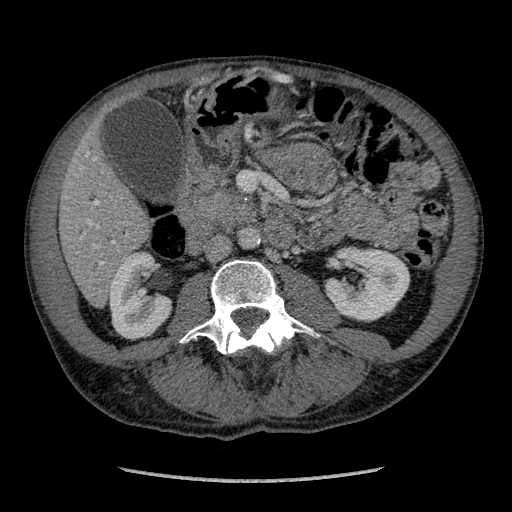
Picture 1: Axial slice of a contrast-enhanced CT (venous phase), soft-tissue window (W 450, L 110).
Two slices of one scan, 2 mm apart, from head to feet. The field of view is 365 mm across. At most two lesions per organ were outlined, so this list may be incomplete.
FINDINGS: A mass in the head of the pancreas is seen (43 × 29 mm, averaging 95 HU).
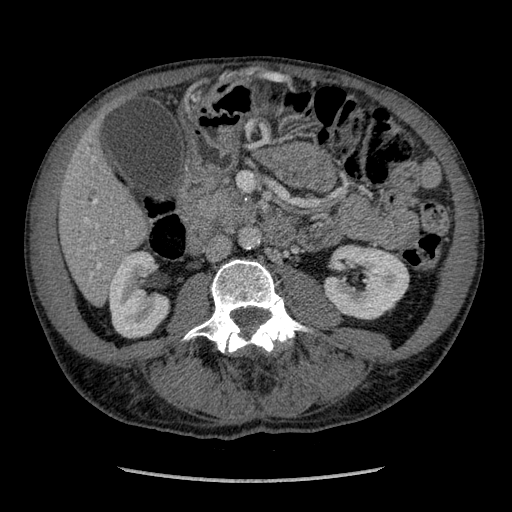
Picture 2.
FINDINGS: The picture shows a mass in the head of the pancreas, 42 mm in long axis, mean 95 HU.
IMPRESSION: Pathology of the mass in the head of the pancreas: ductal adenocarcinoma of the pancreas.